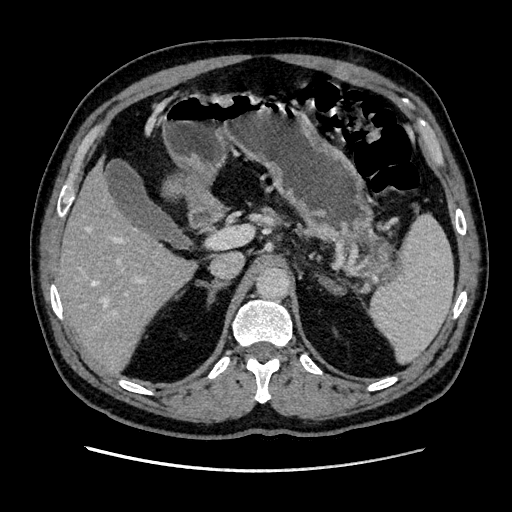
Picture 1: Axial slice of a CT, soft-tissue window (W 350, L 50).
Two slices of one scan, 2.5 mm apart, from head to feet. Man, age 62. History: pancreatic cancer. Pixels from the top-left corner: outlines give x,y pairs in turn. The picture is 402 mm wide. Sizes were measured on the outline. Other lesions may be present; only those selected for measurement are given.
- Region outlined for the tumor in the pancreas: 36 × 30 mm, averaging 45 HU; outline (385,241,398,252,400,261,396,281,390,285,383,286,369,282,363,277,362,265,364,257,374,246)
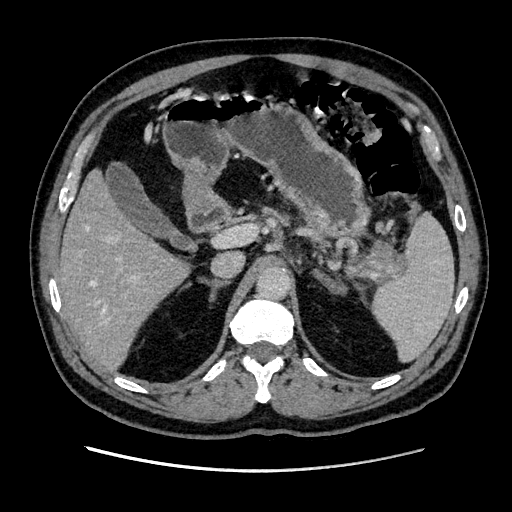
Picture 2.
- Region outlined for the tumor in the pancreas: 41 × 33 mm, about 65 HU; outline (383,240,396,249,406,253,408,258,400,278,378,285,361,274,358,267,369,256,376,241)